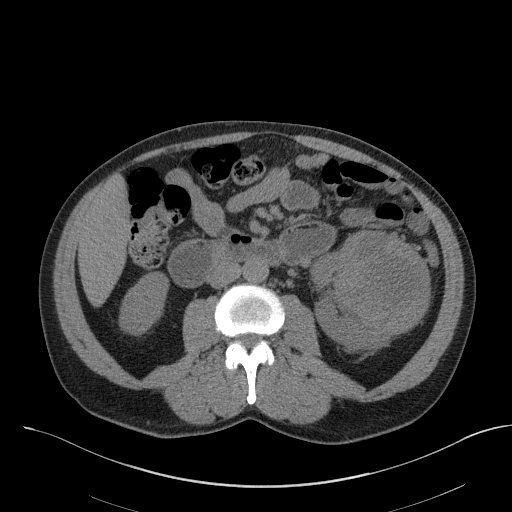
Axial slice of a CT without IV contrast, soft-tissue window (W 400, L 40).
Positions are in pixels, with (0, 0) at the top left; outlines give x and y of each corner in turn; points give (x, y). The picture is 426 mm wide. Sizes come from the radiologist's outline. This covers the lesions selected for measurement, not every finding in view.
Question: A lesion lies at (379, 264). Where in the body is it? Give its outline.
Answer: Left renal mass, 93 × 77 mm, averaging 25 HU; <outline>362 231 386 233 411 246 422 257 429 280 429 299 422 316 409 330 397 334 376 330 344 307 338 300 335 279 339 256 347 237</outline>.
The left renal mass proved to be renal cell carcinoma of the clear cell type.